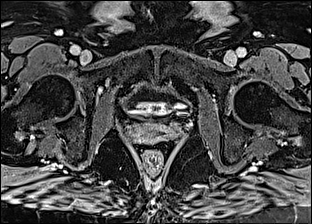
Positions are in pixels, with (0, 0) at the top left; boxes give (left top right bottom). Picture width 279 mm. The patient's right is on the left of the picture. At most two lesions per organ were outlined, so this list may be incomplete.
FINDINGS: Edge of the uterus: 45 mm in long axis; box (127 123 176 145).
Post-contrast fat-suppressed T1-weighted MRI, axial slice.